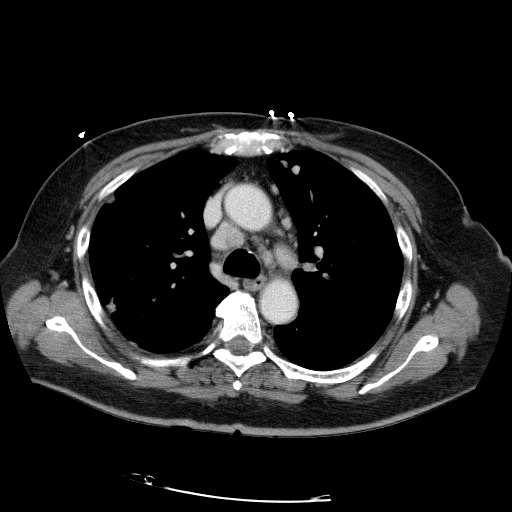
Contrast-enhanced CT, axial slice through the chest, soft-tissue window (W 350, L 50), mean of 3 thin slices.
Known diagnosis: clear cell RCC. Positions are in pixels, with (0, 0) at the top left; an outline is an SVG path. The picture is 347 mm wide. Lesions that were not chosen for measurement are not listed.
A mediastinal lymph node is seen (2.3 × 2.0 cm, about 110 HU); outline M223 221H227L236 227L243 237V242L241 245L223 250L213 248L210 240L220 223Z.